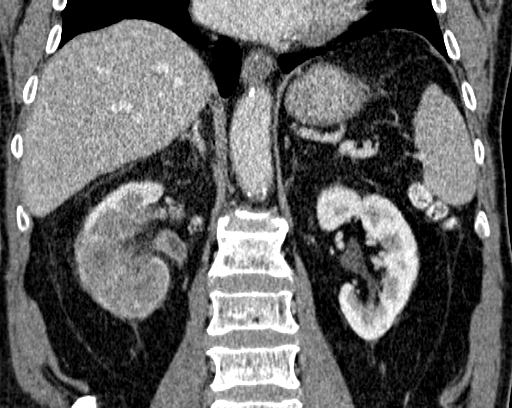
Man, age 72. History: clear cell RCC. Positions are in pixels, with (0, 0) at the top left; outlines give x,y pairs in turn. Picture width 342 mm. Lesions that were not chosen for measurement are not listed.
The region outlined for the tumor in the right kidney is seen (82 mm in long axis, about 80 HU); outline (104,208,115,208,133,214,141,208,170,210,170,214,182,216,147,221,148,223,144,227,132,232,122,241,125,247,133,252,158,257,169,272,167,287,159,305,146,317,121,317,102,308,83,286,74,254,75,241,82,230,96,218,98,212).
Contrast-enhanced CT (venous phase), coronal reformat, soft-tissue window (W 360, L 60).